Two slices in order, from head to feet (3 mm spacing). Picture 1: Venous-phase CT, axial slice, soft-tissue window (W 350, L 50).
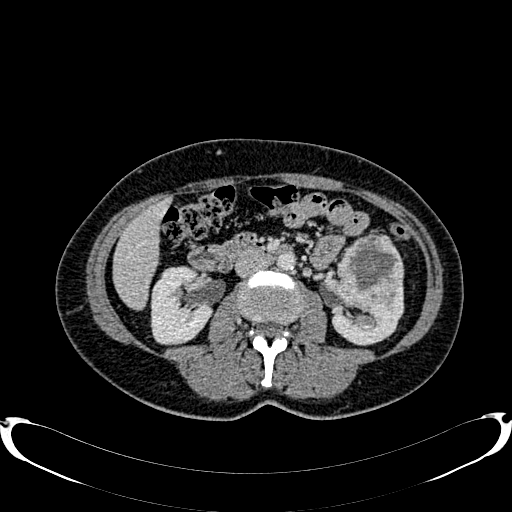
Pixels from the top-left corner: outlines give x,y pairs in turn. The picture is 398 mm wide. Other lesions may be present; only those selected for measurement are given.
Left renal mass: 59 × 47 mm, about 70 HU; outline (364,237,383,237,390,241,402,264,402,276,394,289,376,303,364,306,351,305,342,295,340,276,344,255,352,243).
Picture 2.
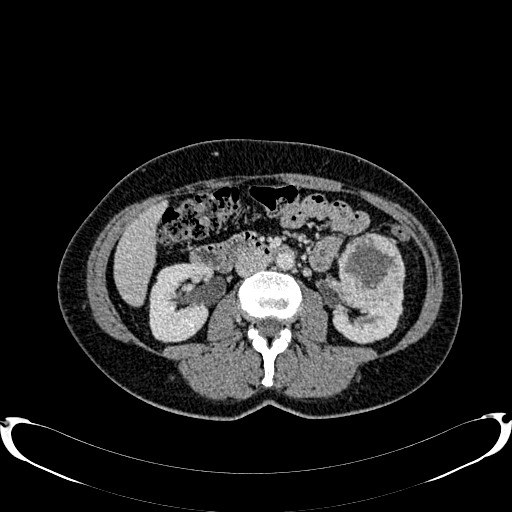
Left renal mass: 60 mm in long axis, mean 70 HU; outline (382,236,393,243,401,258,403,280,396,291,382,301,369,306,352,307,348,304,341,286,339,267,342,255,352,242,362,237).
Tissue diagnosis of the left renal mass: renal cell carcinoma of the clear cell type.